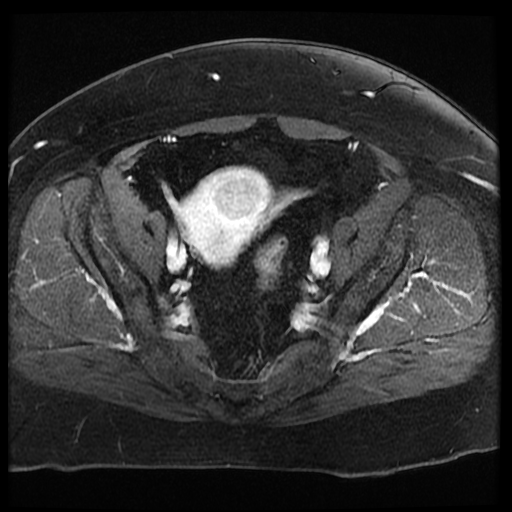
Picture 1: Post-contrast fat-suppressed T1-weighted MRI, axial slice.
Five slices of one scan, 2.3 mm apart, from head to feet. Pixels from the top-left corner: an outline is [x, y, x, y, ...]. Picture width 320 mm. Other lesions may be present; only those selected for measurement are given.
Uterine tumor: 3.6 × 3.1 cm; outline [234, 172, 248, 172, 255, 175, 262, 184, 264, 193, 262, 202, 247, 218, 236, 222, 226, 221, 217, 215, 208, 197, 209, 189, 220, 176].
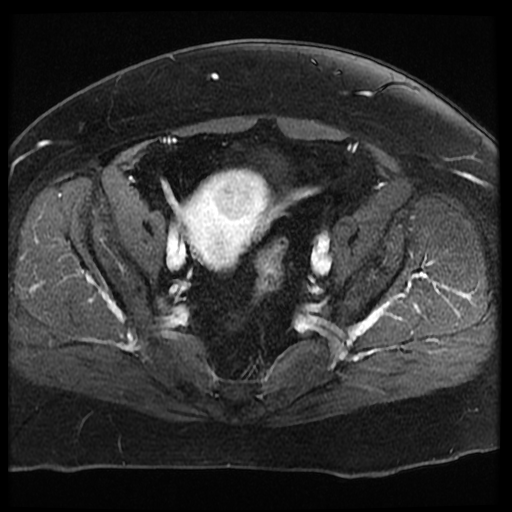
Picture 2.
A uterine tumor is seen (3.3 cm in long axis); outline [243, 175, 250, 177, 256, 181, 259, 189, 259, 198, 253, 214, 241, 222, 227, 222, 218, 218, 214, 211, 210, 197, 211, 190, 216, 181, 227, 176].
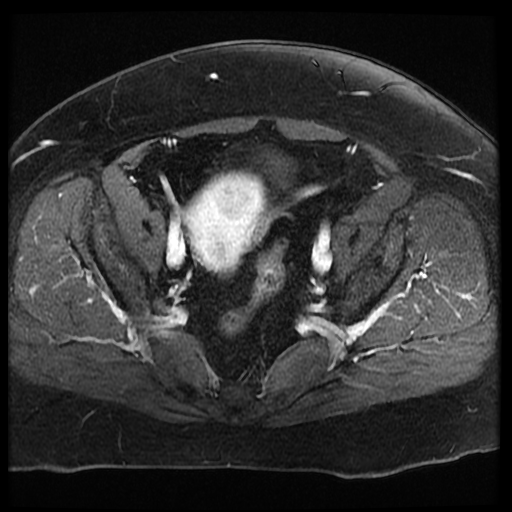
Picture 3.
A uterine tumor is seen (2.9 cm in long axis); outline [232, 180, 245, 180, 251, 182, 255, 186, 256, 188, 256, 197, 245, 218, 236, 223, 232, 223, 222, 218, 219, 214, 213, 201, 213, 191, 216, 186, 222, 183].
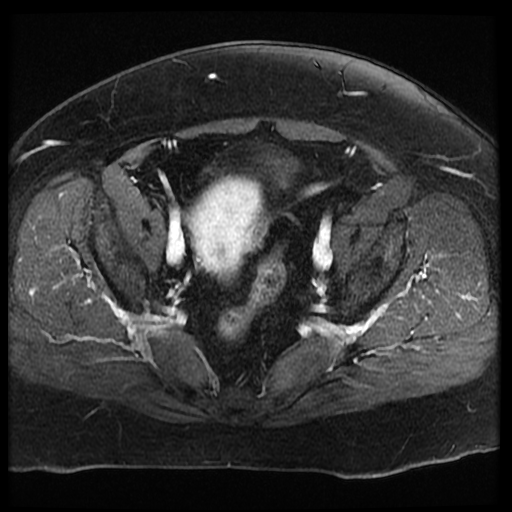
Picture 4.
The picture shows a uterine tumor, 2.6 cm in long axis; outline [224, 186, 245, 186, 253, 193, 252, 205, 245, 218, 237, 223, 229, 223, 223, 220, 216, 206, 217, 192].
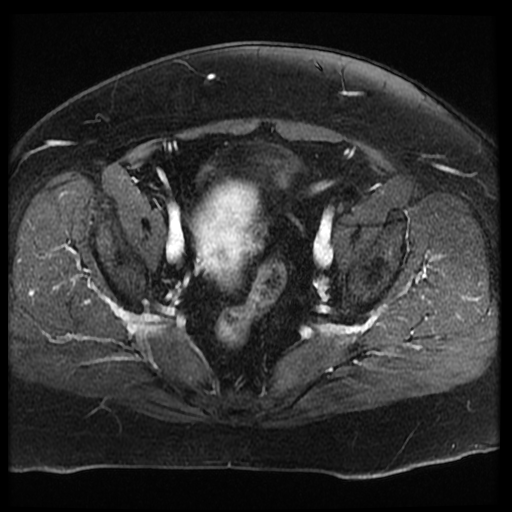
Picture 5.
The picture shows the edge of the uterine tumor, 2.0 × 1.8 cm; outline [235, 195, 242, 197, 246, 201, 247, 209, 244, 218, 239, 224, 230, 226, 222, 222, 218, 213, 218, 207, 223, 198].
Tissue diagnosis of the uterine tumor: endometrioid endometrial carcinoma.